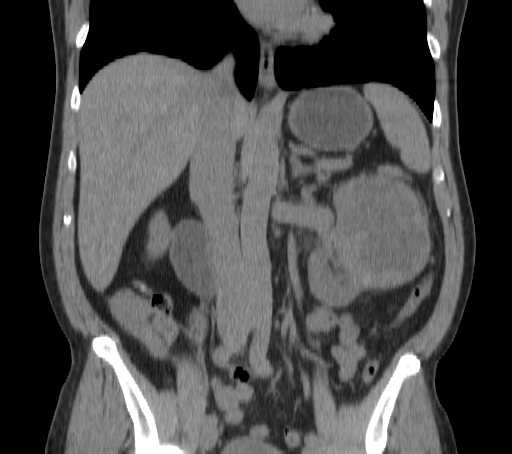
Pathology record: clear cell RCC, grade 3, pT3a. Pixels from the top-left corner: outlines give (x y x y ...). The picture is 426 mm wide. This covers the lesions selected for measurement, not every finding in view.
FINDINGS: A left renal mass is seen (101 × 81 mm); outline (364 173 370 177 395 177 411 188 427 216 429 250 424 265 412 280 386 291 374 291 349 276 333 246 337 214 335 192 340 184).
CT without IV contrast, coronal reformat, soft-tissue window (W 400, L 40).